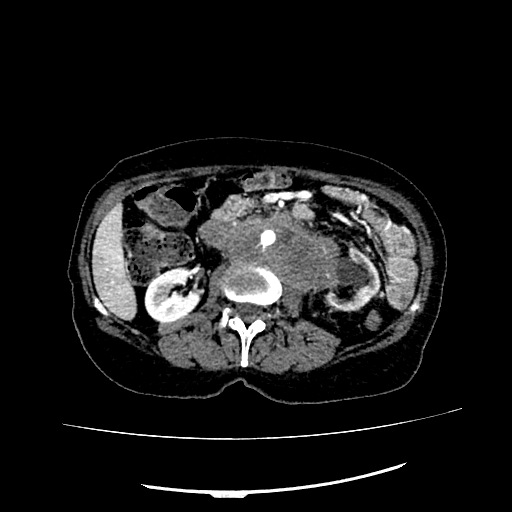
Picture 1: Contrast-enhanced CT, axial slice, soft-tissue window (W 300, L 70).
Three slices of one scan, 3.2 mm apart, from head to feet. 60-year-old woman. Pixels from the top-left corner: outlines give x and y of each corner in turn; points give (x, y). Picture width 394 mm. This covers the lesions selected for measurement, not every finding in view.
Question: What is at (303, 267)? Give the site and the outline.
Answer: Mass in the retroperitoneum, 8.8 × 4.7 cm; <outline>284 216 293 227 335 243 337 248 333 257 333 283 325 287 310 286 302 291 289 290 272 267 242 259 233 253 230 243 234 226 239 221 253 217</outline>.
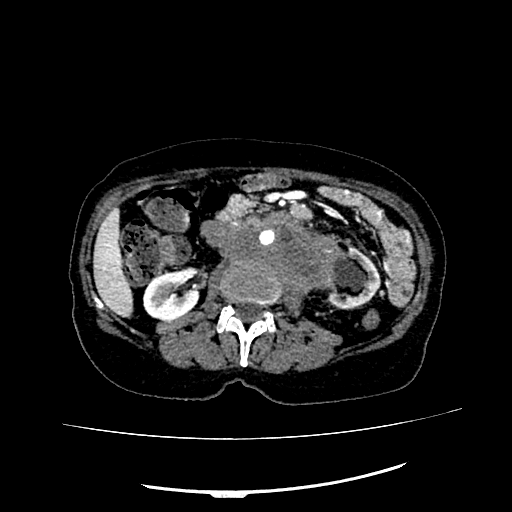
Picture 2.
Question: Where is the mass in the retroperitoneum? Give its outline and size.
Answer: <outline>279 212 291 217 298 228 336 239 337 248 330 265 329 281 323 286 295 291 280 281 272 267 238 256 232 247 232 236 239 222 246 218 262 219</outline>, 8.3 cm in long axis.
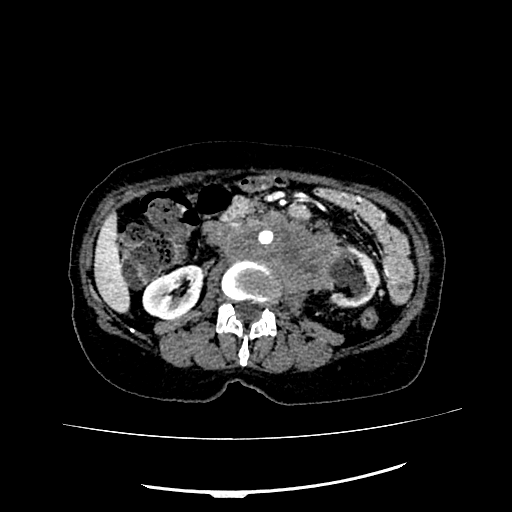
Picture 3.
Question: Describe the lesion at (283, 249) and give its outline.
Answer: Mass in the retroperitoneum, 8.5 cm in long axis; <outline>276 213 304 225 311 233 329 233 335 238 340 249 339 257 325 269 329 287 301 292 290 290 276 268 258 259 241 258 232 254 231 240 235 230 249 219</outline>.